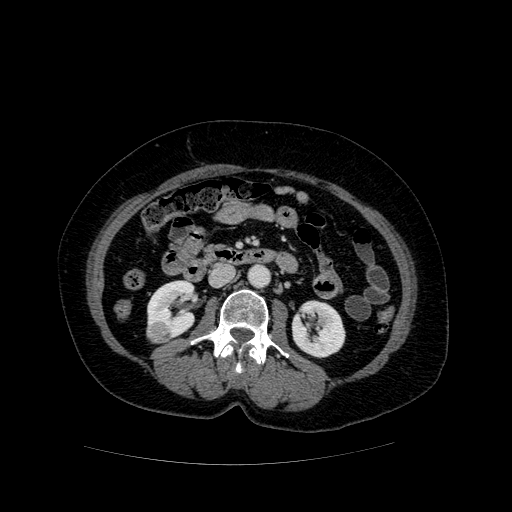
Picture 1: Axial slice of a contrast-enhanced CT (venous phase), soft-tissue window.
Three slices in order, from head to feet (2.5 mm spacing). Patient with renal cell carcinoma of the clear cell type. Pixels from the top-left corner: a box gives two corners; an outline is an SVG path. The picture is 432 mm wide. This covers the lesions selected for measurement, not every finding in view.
FINDINGS: A lesion in the right kidney is seen (22 × 20 mm); outline M163 321L170 327L171 336L165 342H153L147 336V327L152 322Z.
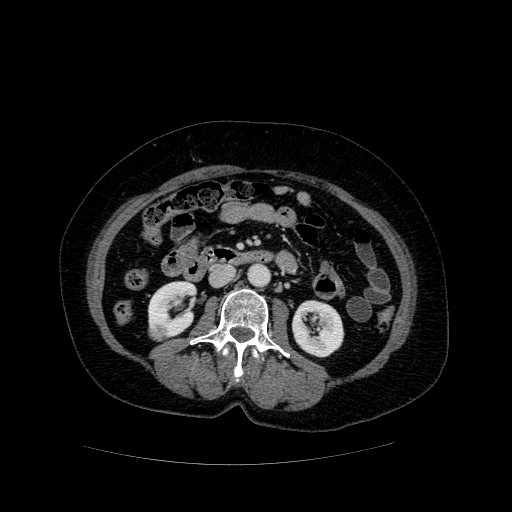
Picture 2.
FINDINGS: Lesion in the right kidney: 17 × 15 mm; outline M154 324L163 325L167 329V335L162 340H154L149 336V328Z.
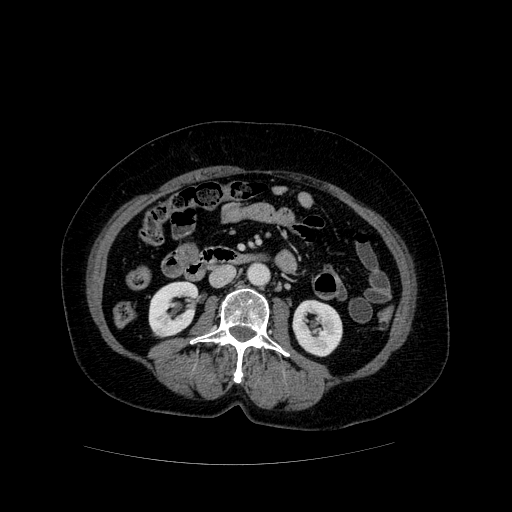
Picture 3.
FINDINGS: The outer part of the lesion in the right kidney is seen (8 mm in long axis); box x1=155 y1=329 x2=163 y2=336.